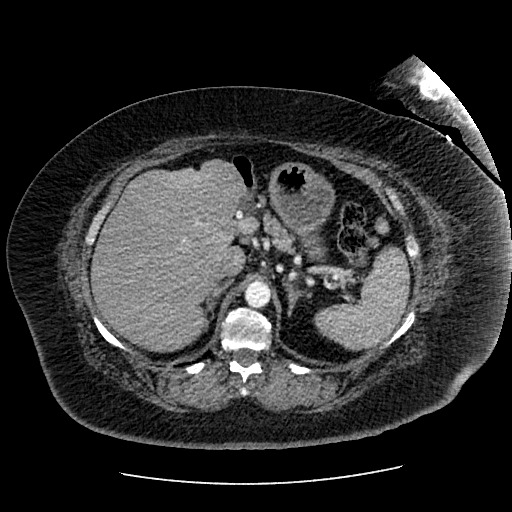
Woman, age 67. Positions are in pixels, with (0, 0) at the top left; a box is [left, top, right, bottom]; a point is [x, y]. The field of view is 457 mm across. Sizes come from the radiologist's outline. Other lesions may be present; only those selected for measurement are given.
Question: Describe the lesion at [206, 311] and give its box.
Answer: Lesion in the right adrenal gland (no. 1), 1.2 cm in long axis, about −50 HU; box [203, 308, 213, 321].
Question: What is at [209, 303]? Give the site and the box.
Answer: Lesion in the right adrenal gland (no. 2), 1.3 × 1.1 cm, about 10 HU; box [206, 293, 219, 306].
Axial slice of a contrast-enhanced CT, soft-tissue window (W 350, L 50).